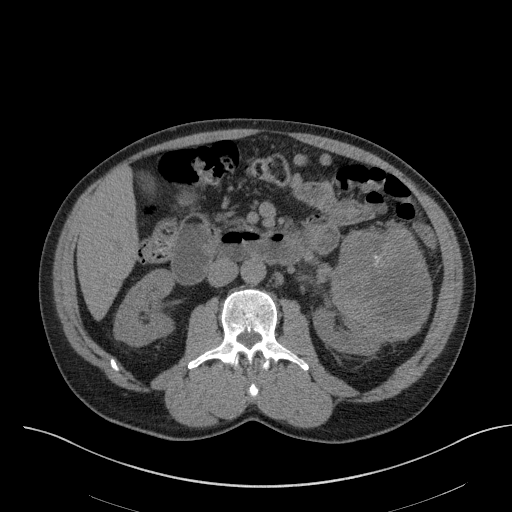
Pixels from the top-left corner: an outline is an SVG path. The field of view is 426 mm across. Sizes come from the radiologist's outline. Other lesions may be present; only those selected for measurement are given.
Left renal mass: 100 mm in long axis, averaging 25 HU; outline M402 228L412 234L420 251L431 287L430 310L419 330L405 339L387 340L346 315L333 301L331 280L343 238L354 231L381 232Z.
Pathology of the left renal mass: renal cell carcinoma of the clear cell type.
CT without IV contrast, axial slice, soft-tissue window (W 400, L 40).